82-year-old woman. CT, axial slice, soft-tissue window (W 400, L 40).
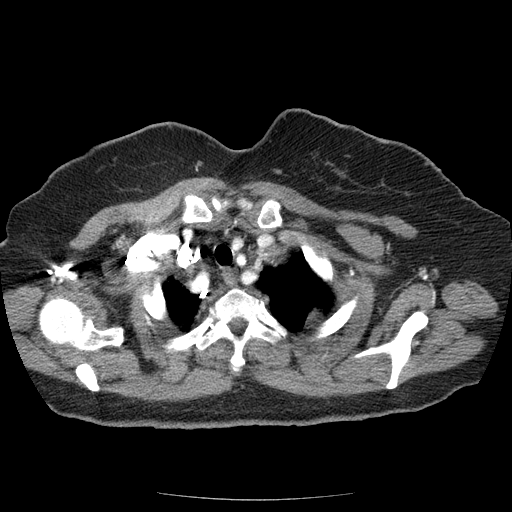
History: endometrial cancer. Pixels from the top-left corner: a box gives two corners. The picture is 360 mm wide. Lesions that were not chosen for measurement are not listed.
Left cervical lymph node: 12 mm in short axis, mean 30 HU; box x1=265 y1=245 x2=286 y2=264.